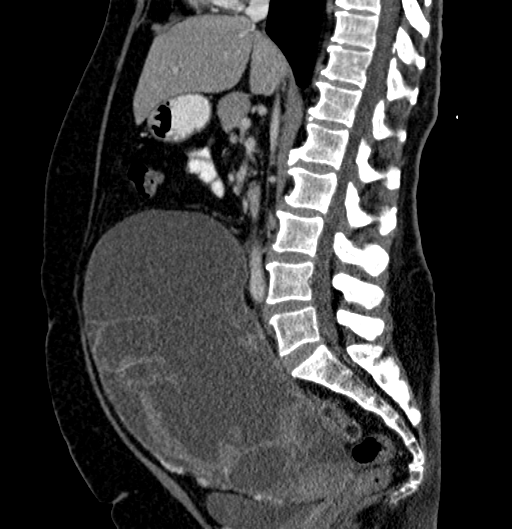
Sagittal reformat of a venous-phase CT, soft-tissue window (W 450, L 110).
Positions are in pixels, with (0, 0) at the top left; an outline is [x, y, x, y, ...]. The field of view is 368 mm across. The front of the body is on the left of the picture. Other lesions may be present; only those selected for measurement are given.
- Uterus with the tumor inside it: 257 × 137 mm, averaging 25 HU; outline [142, 210, 185, 210, 201, 213, 226, 227, 225, 229, 239, 242, 246, 269, 244, 290, 247, 305, 262, 333, 265, 346, 278, 364, 297, 384, 323, 418, 327, 420, 321, 426, 326, 427, 331, 435, 344, 441, 340, 443, 344, 444, 341, 446, 349, 457, 352, 465, 361, 466, 357, 468, 353, 473, 355, 476, 349, 483, 347, 489, 343, 490, 344, 494, 339, 498, 341, 500, 323, 513, 306, 513, 309, 510, 305, 507, 270, 504, 231, 489, 201, 488, 196, 482, 197, 477, 175, 472, 166, 467, 129, 432, 110, 403, 97, 371, 82, 308, 87, 271, 99, 240, 111, 228]
Tissue diagnosis of the tumor in the uterus: endometrial carcinoma, endometrioid type.